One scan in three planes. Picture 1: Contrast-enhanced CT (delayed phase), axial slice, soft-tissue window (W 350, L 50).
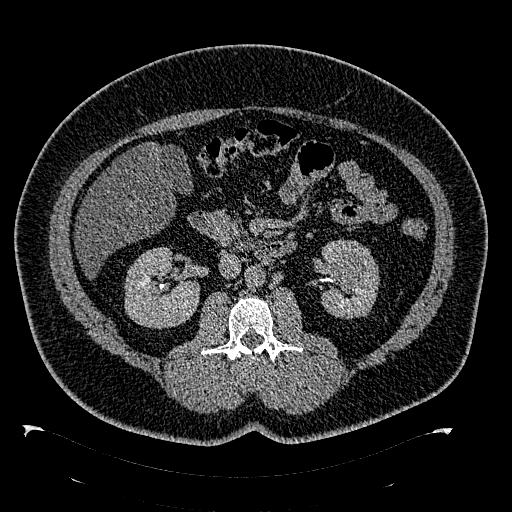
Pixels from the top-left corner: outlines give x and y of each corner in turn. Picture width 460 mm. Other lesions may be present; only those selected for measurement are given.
FINDINGS: Mass in the left kidney: 34 mm in long axis; <outline>341 251 356 251 362 254 366 260 367 273 364 280 356 285 341 285 335 282 331 274 330 268 331 262 334 255</outline>.
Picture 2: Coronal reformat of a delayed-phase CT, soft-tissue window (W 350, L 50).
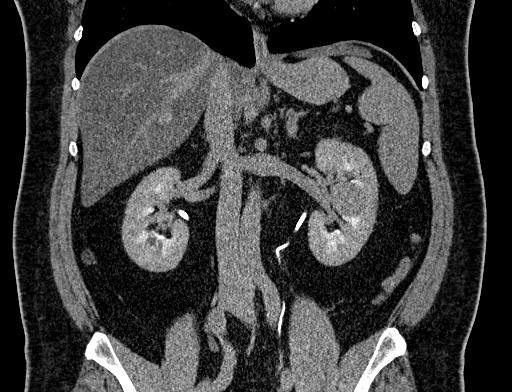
FINDINGS: The picture shows a mass in the left kidney, 37 mm in long axis; <outline>339 182 352 182 359 186 368 197 366 202 367 209 358 216 346 216 340 213 331 204 332 201 330 198 333 187</outline>.
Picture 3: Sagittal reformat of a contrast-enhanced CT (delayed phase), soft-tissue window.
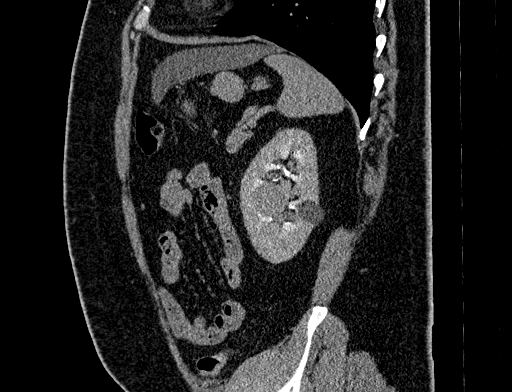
FINDINGS: A mass in the left kidney is seen (34 × 31 mm); <outline>260 182 272 182 279 186 286 197 284 209 277 215 262 216 250 205 252 201 249 196</outline>.
Over the whole scan the mass in the left kidney measures 35 × 34 × 31 mm (long axis, short axis, height), about 18 mL. Its size fits the recorded stage, pT1a.
IMPRESSION: The mass in the left kidney proved to be clear cell renal cell carcinoma.